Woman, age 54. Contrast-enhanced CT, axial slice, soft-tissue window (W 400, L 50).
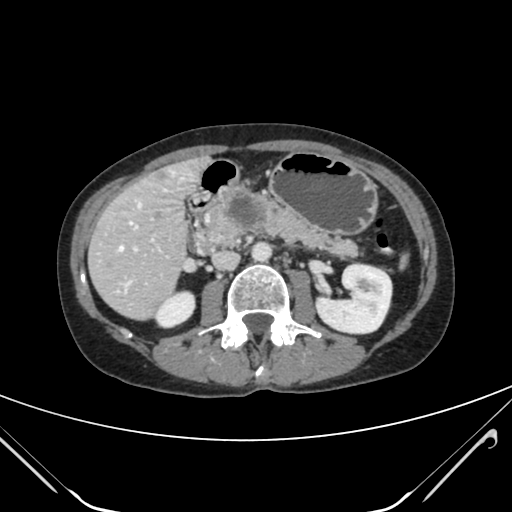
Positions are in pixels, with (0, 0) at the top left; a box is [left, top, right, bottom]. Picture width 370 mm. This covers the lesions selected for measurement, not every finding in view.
Selected for measurement:
- Pancreatic head mass: 35 × 28 mm, mean 50 HU; box [223, 189, 267, 230]
Pathology of the pancreatic head mass: pancreatic ductal adenocarcinoma.